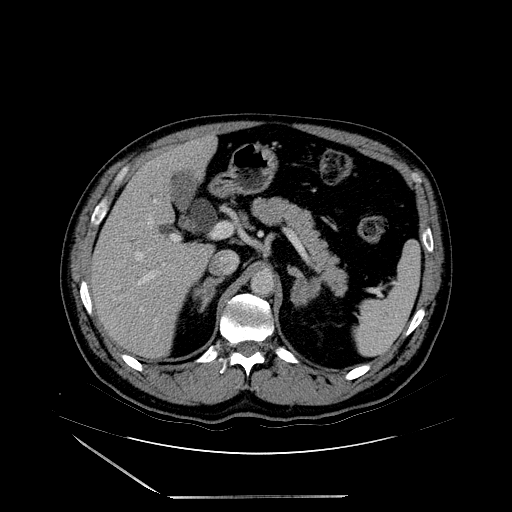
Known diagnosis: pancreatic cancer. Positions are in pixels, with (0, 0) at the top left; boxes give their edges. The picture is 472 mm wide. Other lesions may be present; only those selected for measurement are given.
FINDINGS:
1. Whole adrenal gland: 17 mm in long axis, mean 55 HU; box (left=203, top=278, right=214, bottom=295).
2. Mass in the left adrenal gland: 34 × 24 mm, averaging 55 HU; box (left=290, top=277, right=321, bottom=305).
Axial slice of a contrast-enhanced CT, soft-tissue window (W 300, L 70).